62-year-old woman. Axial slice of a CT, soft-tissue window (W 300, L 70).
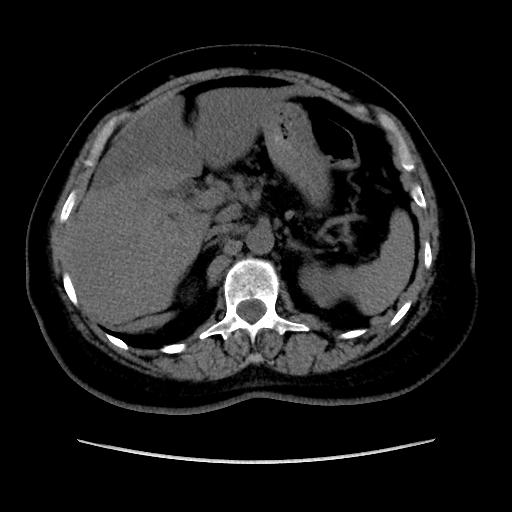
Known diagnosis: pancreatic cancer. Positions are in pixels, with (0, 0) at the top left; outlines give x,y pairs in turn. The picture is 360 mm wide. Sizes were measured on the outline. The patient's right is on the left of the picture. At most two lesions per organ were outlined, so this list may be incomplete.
Measured lesion: Retroperitoneal lymph node: 1.3 cm in short axis, mean 30 HU; outline (237,202,242,206,241,216,235,220,223,222,215,219,215,213,230,203).